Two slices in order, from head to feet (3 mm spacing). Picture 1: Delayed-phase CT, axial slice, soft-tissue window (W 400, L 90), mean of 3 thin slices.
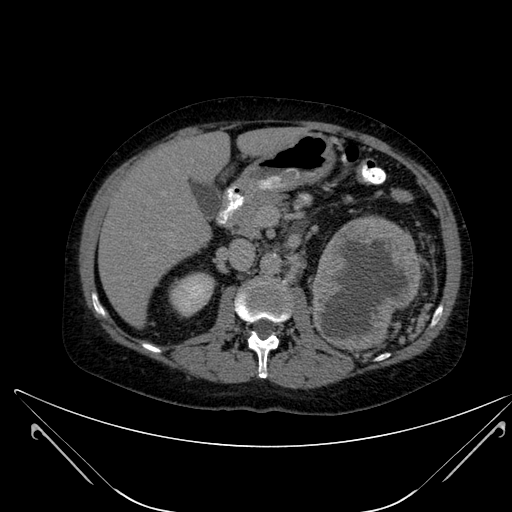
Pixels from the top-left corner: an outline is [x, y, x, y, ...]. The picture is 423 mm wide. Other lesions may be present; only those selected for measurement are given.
- Tumor in the left kidney: 114 mm in long axis; outline [379, 216, 394, 222, 411, 237, 419, 265, 419, 282, 411, 302, 393, 312, 383, 342, 371, 348, 349, 350, 332, 344, 317, 329, 312, 314, 312, 287, 325, 248, 335, 233, 357, 218]
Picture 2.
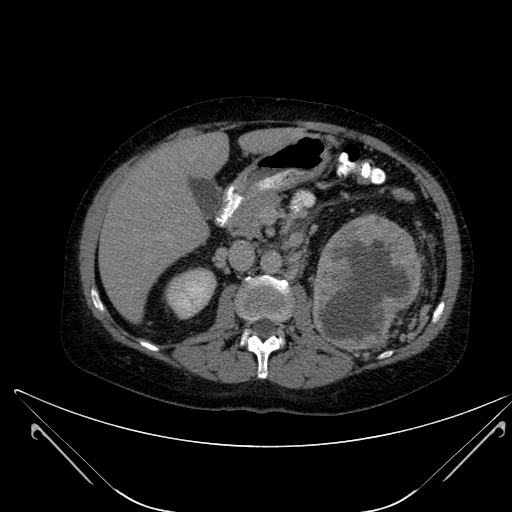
- Tumor in the left kidney: 115 × 85 mm; outline [364, 214, 375, 214, 393, 221, 411, 236, 420, 263, 419, 284, 412, 302, 393, 318, 384, 344, 360, 350, 346, 349, 327, 340, 314, 323, 313, 287, 324, 247, 331, 236, 355, 218]
Pathology of the tumor in the left kidney: clear cell renal cell carcinoma.